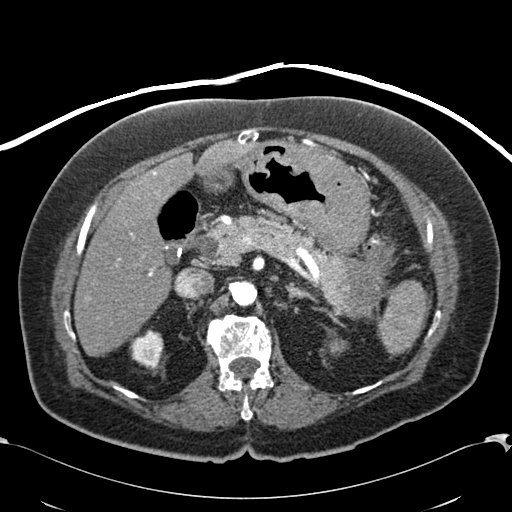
Picture 1: Contrast-enhanced CT, axial slice, soft-tissue window (W 400, L 40).
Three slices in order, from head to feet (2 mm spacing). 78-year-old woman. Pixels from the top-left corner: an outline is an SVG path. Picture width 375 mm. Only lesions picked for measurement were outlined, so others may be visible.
[{"finding": "tumor in the tail of the pancreas", "details": "4.5 cm in long axis, mean 45 HU", "outline": "M347 258L369 263L380 271L383 280L382 289L370 313L359 318H350L345 311L349 285L343 262Z"}]
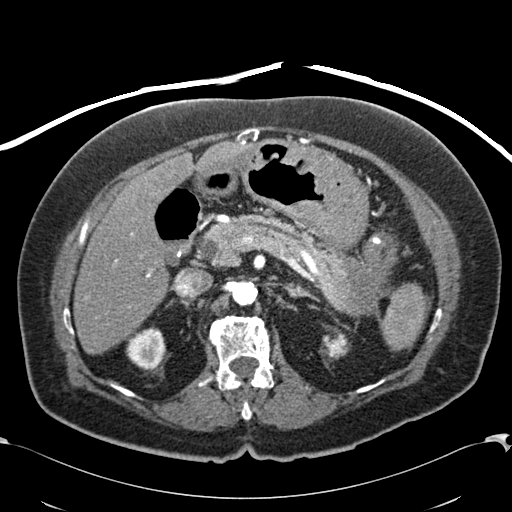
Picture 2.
[{"finding": "tumor in the tail of the pancreas", "details": "4.5 cm in long axis, averaging 45 HU", "outline": "M347 256L371 268L379 281L376 304L367 313L350 314L346 310L350 296L349 278L344 264Z"}]
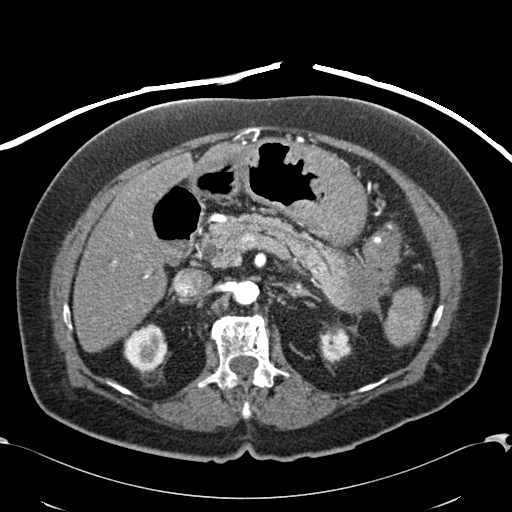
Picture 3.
[{"finding": "tumor in the tail of the pancreas", "details": "4.2 × 2.0 cm, averaging 45 HU", "outline": "M347 256L358 259L374 279L370 303L365 309L358 312H348L344 306L349 291L345 263Z"}]
Pathology of the tumor in the tail of the pancreas: pancreatic ductal adenocarcinoma.